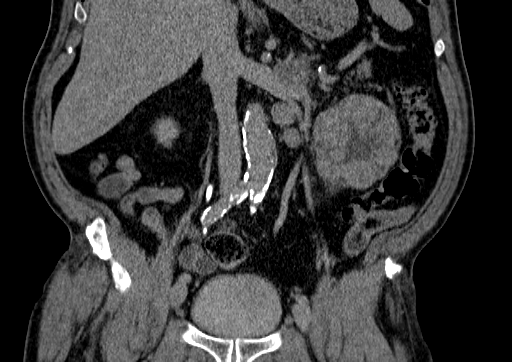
Coronal reformat of a contrast-enhanced CT, soft-tissue window.
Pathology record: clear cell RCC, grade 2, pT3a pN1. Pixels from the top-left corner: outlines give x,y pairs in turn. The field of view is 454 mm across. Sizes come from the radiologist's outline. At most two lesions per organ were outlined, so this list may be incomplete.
Lesions selected for measurement: Retroperitoneal lymph node (no. 1): 2.7 × 2.0 cm; outline (275,101,286,101,294,112,294,124,290,125,288,128,280,128,276,126,270,108). The picture shows a retroperitoneal lymph node (no. 2), 2.9 cm in short axis; outline (285,59,302,59,305,61,309,70,305,76,306,78,304,86,306,89,305,92,293,92,288,90,285,86,281,84,278,78,273,72,273,66,276,61,283,61). A tumor in the left kidney is seen (8.9 × 8.0 cm); outline (347,95,370,95,384,103,396,115,400,130,395,139,399,142,397,158,384,175,366,188,332,187,318,175,313,163,316,158,314,122,319,115).